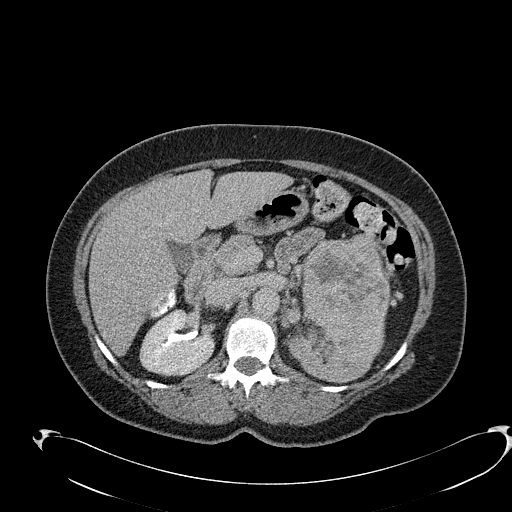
CT, axial slice, soft-tissue window.
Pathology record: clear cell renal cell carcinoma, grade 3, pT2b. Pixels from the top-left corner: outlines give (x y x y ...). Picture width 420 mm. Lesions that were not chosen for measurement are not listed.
- Tumor in the left kidney: 11.0 × 7.2 cm; outline (364 234 371 236 376 242 380 261 388 278 384 337 372 361 364 364 339 365 332 362 330 358 331 345 328 337 309 320 305 311 304 265 310 251 319 242)